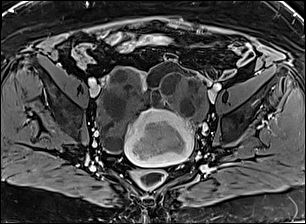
Picture 1: Post-contrast fat-suppressed T1-weighted MRI, axial slice. 328 mm wide.
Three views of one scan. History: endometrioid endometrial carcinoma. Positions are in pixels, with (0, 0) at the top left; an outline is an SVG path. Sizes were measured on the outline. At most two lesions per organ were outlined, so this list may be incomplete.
Lesions selected for measurement:
- Right ovarian lesion: 96 × 46 mm; outline M115 66H129L141 73L140 106L127 125L120 151L109 153L104 150L96 123L97 101L111 69Z
- Tumor in the uterus: 63 × 42 mm; outline M155 117L170 121L187 141L186 151L180 155L167 154L145 161H138L133 159L130 152L131 144L141 127L147 120Z
- Lesion in the left ovary: 78 mm in long axis; outline M170 60L207 79L208 108L201 121L191 122L169 107L146 103L144 97L145 81L151 67Z
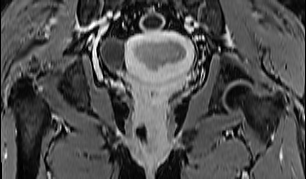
Picture 2: Coronal reformat of a post-contrast fat-suppressed T1-weighted MRI. 328 mm wide.
- Edge of the right ovarian lesion: 41 × 28 mm; outline M109 37H114L122 41V62L126 70H108L106 65L101 57L100 51L104 39Z
- Tumor in the uterus: 66 × 56 mm; outline M178 37L187 41V57L181 66L172 69L174 75L168 81L149 83L139 79L143 75L132 59L130 48L133 41Z
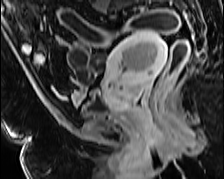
Picture 3: Post-contrast fat-suppressed T1-weighted MRI, sagittal reformat. 240 mm wide.
- Lesion in the left ovary: 46 × 41 mm; outline M71 47L88 48L91 54L97 52H106L105 68L99 73L93 83L84 85L76 79L67 59V52Z
- Tumor in the uterus: 82 × 45 mm; outline M153 39L159 46L155 74L144 83L129 86L133 96L137 99L136 107L116 105L109 99L104 87L106 80L114 72L113 67L119 54L131 41Z
Whole tumor in the uterus: 68 × 45 mm across and 76 mm from top to bottom; volume about 95 mL.